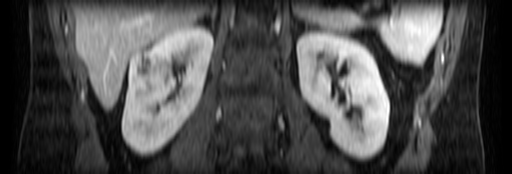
TECHNIQUE: Post-contrast fat-suppressed T1-weighted MRI, coronal reformat.
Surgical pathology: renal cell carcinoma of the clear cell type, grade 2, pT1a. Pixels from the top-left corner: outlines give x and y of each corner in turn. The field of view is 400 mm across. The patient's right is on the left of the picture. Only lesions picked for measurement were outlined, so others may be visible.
FINDINGS: A tumor in the right kidney is seen (40 × 29 mm); <outline>137 51 148 51 165 62 172 73 172 86 170 91 167 89 158 89 154 94 149 96 133 83 131 80 132 72 130 67 130 59</outline>.